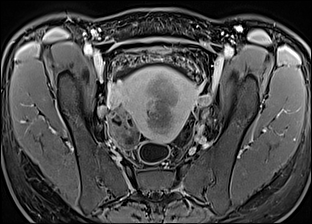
Oblique axial slice of a post-contrast fat-suppressed T1-weighted MRI.
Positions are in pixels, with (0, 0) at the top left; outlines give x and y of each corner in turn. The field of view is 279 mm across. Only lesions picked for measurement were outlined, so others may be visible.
| Finding | Details | Position |
|---|---|---|
| Right iliac lymph node | 13 × 9 mm | <outline>104 105 106 111 104 117 100 118 98 116 97 109 98 106</outline> |
| Tumor-bearing uterus | 70 × 64 mm | <outline>162 66 172 69 188 79 196 92 194 104 180 130 167 142 154 140 140 133 122 101 121 86 125 78 145 68</outline> |
| Left iliac lymph node | 12 mm in short axis | <outline>207 94 211 97 208 115 203 118 201 116 203 109 199 106 198 100 200 96</outline> |
Pathology of the tumor in the uterus: endometrioid endometrial carcinoma.